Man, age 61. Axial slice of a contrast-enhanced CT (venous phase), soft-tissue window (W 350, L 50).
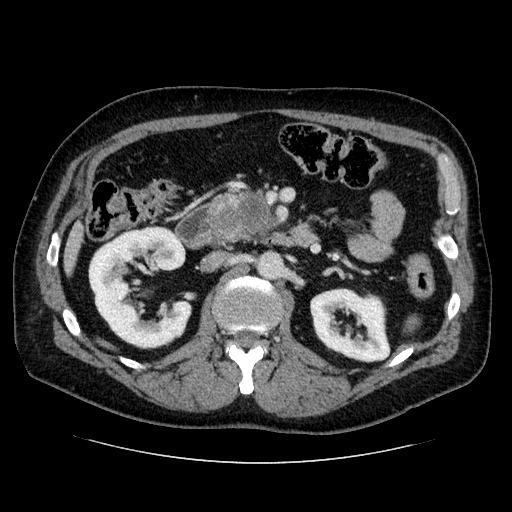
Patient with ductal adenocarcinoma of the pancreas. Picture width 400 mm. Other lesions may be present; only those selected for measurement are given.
Selected for measurement: The picture shows a mass in the head of the pancreas, 5.0 × 3.3 cm, mean 55 HU.